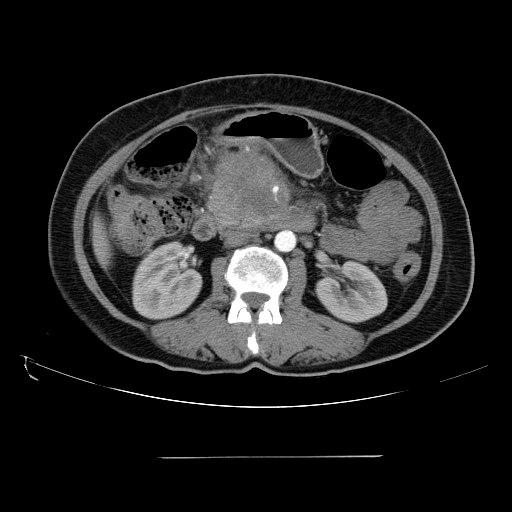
TECHNIQUE: Axial slice of a contrast-enhanced CT, soft-tissue window (W 350, L 50).
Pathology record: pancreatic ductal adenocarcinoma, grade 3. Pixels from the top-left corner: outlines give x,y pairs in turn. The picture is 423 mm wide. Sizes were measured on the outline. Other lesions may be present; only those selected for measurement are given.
FINDINGS: Pancreatic head mass: 70 × 66 mm, averaging 55 HU; outline (248,151,276,168,288,192,288,204,280,217,260,226,247,228,227,227,215,221,209,203,214,171,223,155).